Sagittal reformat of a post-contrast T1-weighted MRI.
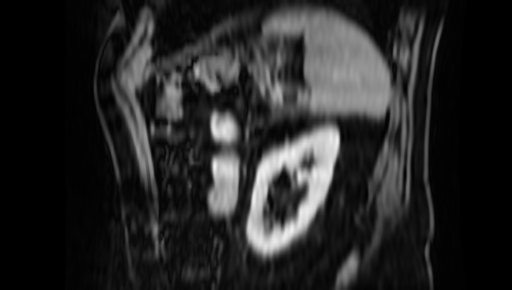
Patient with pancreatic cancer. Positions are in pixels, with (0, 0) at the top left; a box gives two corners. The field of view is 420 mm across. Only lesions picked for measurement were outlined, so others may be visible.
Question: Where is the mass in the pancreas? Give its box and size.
Answer: Box x1=282 y1=89 x2=296 y2=104, 1.7 cm in long axis.